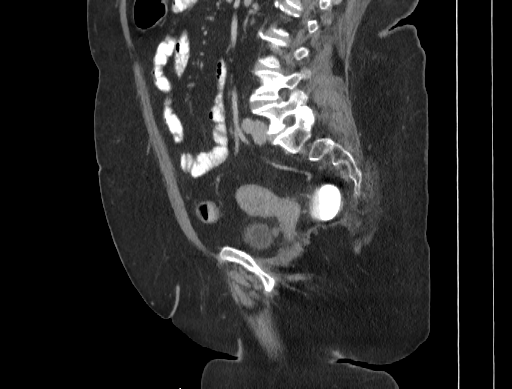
Contrast-enhanced CT (venous phase), sagittal reformat, soft-tissue window (W 400, L 40).
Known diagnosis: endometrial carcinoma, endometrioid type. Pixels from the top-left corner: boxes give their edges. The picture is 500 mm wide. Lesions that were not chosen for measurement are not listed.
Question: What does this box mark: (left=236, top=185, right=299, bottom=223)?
Answer: Uterus (wall and tumor together), 66 × 30 mm, averaging 55 HU.